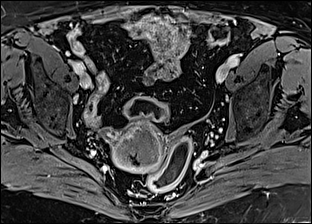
Picture 1: Post-contrast fat-suppressed T1-weighted MRI, axial slice.
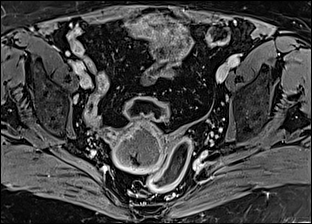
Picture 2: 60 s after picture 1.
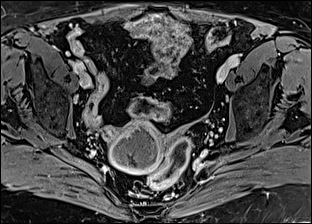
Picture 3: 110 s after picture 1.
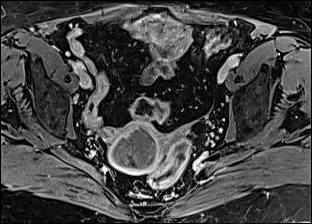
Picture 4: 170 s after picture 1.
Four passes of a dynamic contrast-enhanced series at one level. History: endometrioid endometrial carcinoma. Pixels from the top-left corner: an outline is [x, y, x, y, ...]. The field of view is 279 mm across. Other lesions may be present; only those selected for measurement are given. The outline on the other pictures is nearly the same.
- Tumor in the uterus: 4.0 cm in long axis; outline [138, 128, 143, 128, 149, 132, 155, 144, 155, 155, 153, 161, 148, 166, 135, 169, 119, 165, 112, 155, 113, 148, 127, 133]